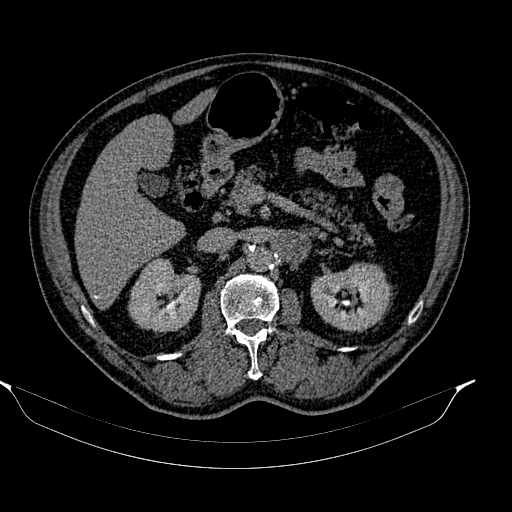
Axial slice of a contrast-enhanced CT, soft-tissue window (W 400, L 90).
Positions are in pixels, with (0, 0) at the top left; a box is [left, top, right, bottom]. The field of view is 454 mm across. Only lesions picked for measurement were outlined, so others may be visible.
The picture shows a retroperitoneal lymph node, 2.9 cm in short axis, mean 45 HU; box [272, 229, 310, 261].